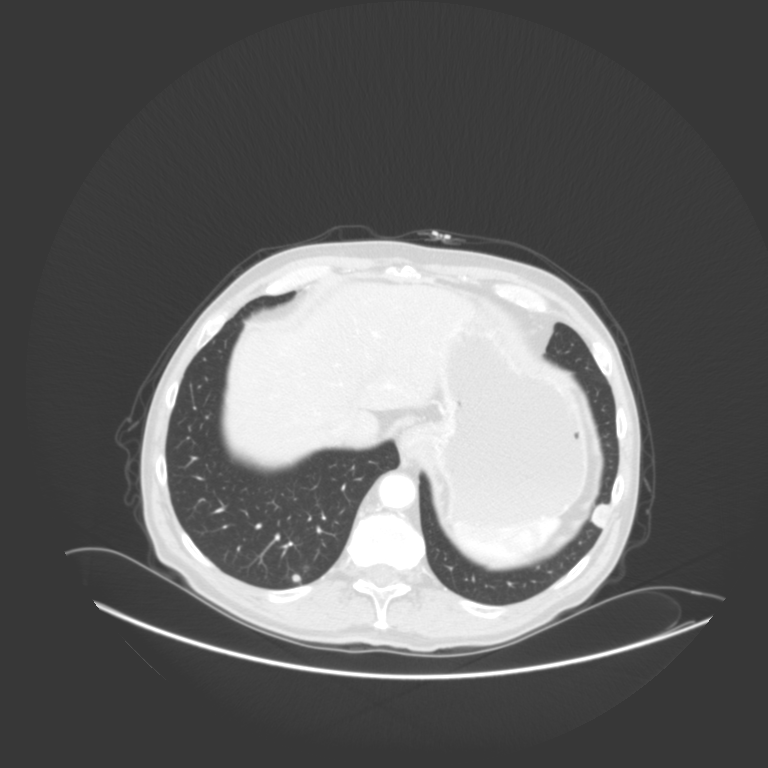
Picture 1: CT, axial slice through the chest, lung window (W 1500, L −600), mean of 3 thin slices.
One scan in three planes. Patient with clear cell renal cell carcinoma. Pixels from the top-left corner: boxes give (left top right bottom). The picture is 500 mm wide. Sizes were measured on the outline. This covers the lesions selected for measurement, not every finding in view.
- Left pulmonary lesion (no. 1): 16 × 12 mm; box (591 504 611 528)
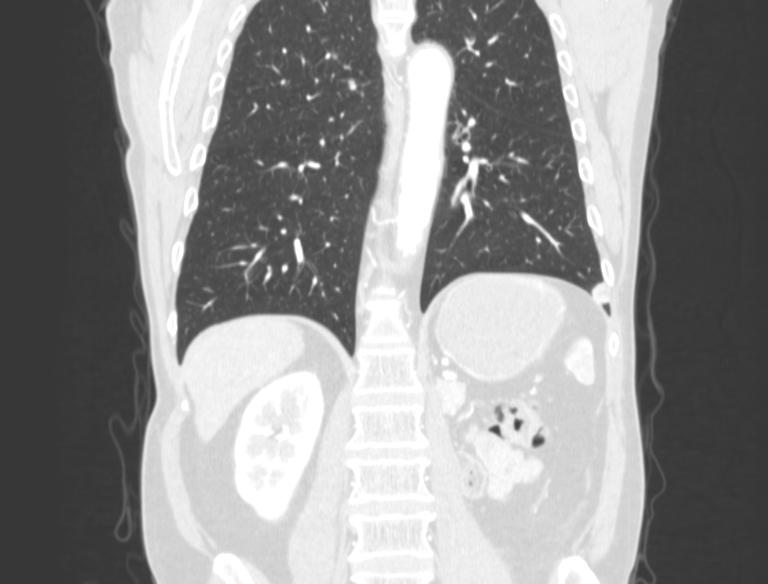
Picture 2: CT, coronal reformat, lung window (W 1500, L −600).
- Left pulmonary lesion (no. 1): 15 × 14 mm; box (592 283 610 303)
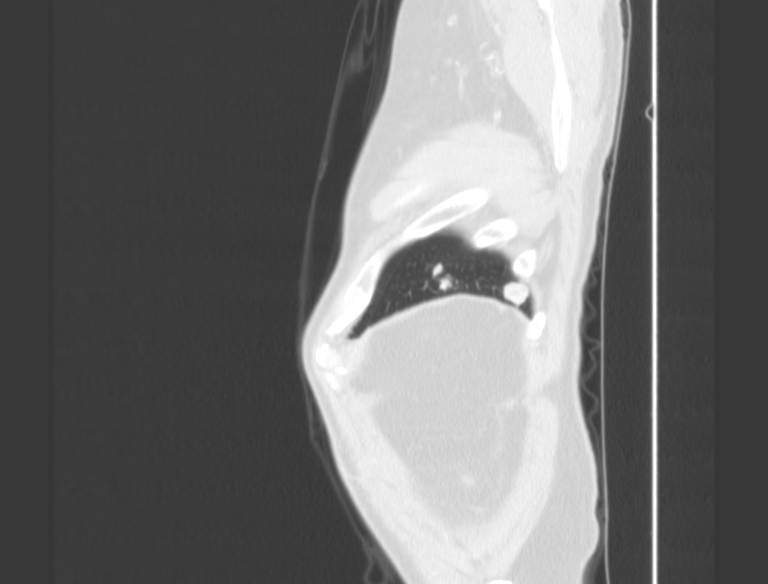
Picture 3: Sagittal reformat of a CT, lung window (W 1500, L −600).
- Left pulmonary lesion (no. 2): 11 × 8 mm; box (439 275 451 289)
- Left pulmonary lesion (no. 1): 17 × 14 mm; box (504 283 528 303)
Whole left pulmonary lesion (no. 1): 16 × 12 × 14 mm (long axis, short axis, height); volume about 1.5 mL.